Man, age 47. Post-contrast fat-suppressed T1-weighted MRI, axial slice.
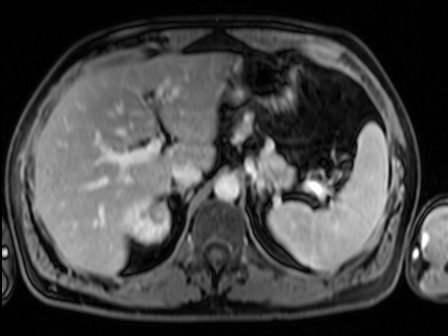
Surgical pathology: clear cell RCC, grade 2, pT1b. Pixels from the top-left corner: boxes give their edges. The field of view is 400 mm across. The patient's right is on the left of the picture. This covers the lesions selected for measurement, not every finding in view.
- Mass in the right kidney: 45 × 41 mm; box (left=123, top=198, right=170, bottom=244)